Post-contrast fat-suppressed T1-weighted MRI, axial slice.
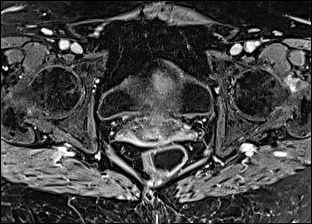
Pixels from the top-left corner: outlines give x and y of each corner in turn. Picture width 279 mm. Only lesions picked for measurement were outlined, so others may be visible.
- Outer part of the uterus: 24 × 20 mm; <outline>160 68 165 68 173 80 173 87 166 93 155 92 151 78 153 71</outline>